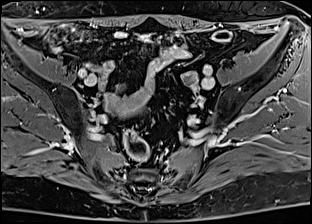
Post-contrast fat-suppressed T1-weighted MRI, axial slice.
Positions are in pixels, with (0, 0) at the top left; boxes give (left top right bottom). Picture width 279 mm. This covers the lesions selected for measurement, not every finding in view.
- Outer part of the uterus: 16 × 12 mm; box (116 105 132 117)